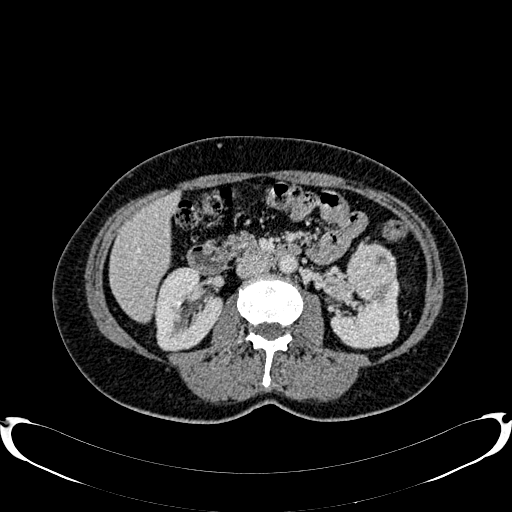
Picture 1: Contrast-enhanced CT (venous phase), axial slice, soft-tissue window.
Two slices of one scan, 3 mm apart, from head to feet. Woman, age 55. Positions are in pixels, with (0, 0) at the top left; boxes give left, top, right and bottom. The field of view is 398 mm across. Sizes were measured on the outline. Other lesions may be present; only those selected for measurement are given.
Measured lesion: The picture shows a tumor in the left kidney, 4.4 cm in long axis; <box>347 244 396 299</box>.
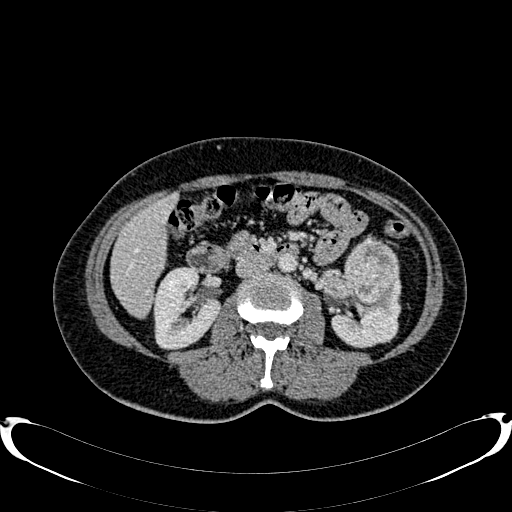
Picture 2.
Tumor in the left kidney: 5.0 cm in long axis; <box>345 239 398 303</box>.
The tumor in the left kidney proved to be clear cell renal cell carcinoma.